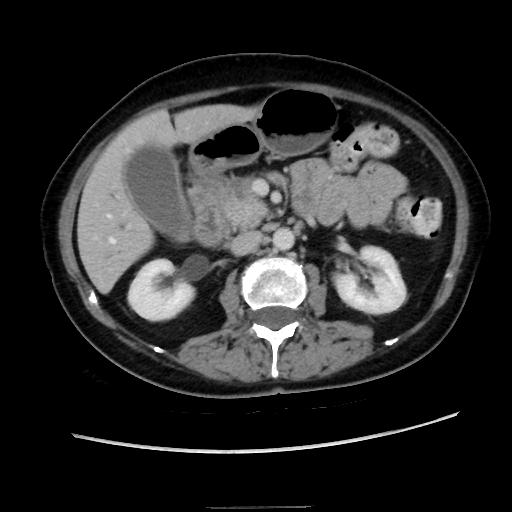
Picture 1: Axial slice of a contrast-enhanced CT (venous phase), soft-tissue window (W 360, L 60).
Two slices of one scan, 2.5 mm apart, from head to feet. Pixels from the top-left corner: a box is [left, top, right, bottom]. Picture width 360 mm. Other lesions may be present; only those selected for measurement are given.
A mass in the head of the pancreas is seen (39 mm in long axis, about 95 HU); box [218, 185, 267, 228].
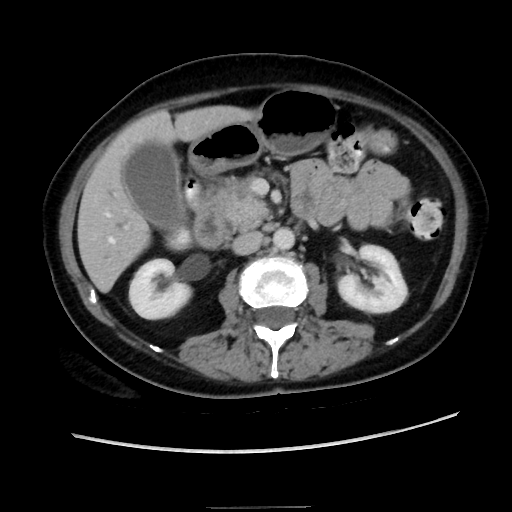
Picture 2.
Mass in the head of the pancreas: 39 × 28 mm, mean 95 HU; box [218, 179, 268, 223].
The mass in the head of the pancreas proved to be ductal adenocarcinoma of the pancreas.